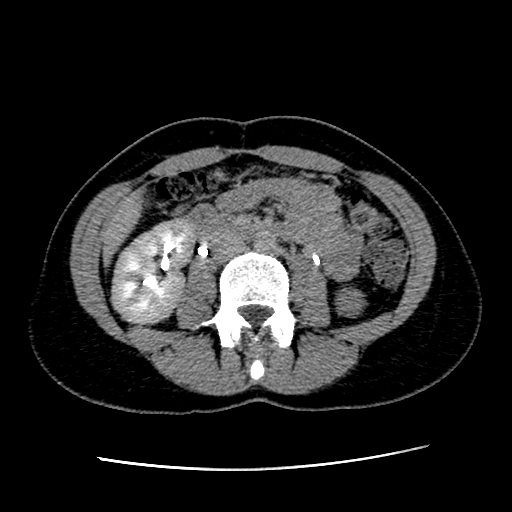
Picture 1: Axial slice of a delayed-phase CT, soft-tissue window (W 300, L 70).
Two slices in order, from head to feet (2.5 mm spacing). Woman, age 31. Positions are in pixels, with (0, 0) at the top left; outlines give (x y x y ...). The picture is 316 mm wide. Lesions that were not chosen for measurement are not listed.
[{"finding": "edge of the left renal mass", "details": "22 × 20 mm", "outline": "(343 286 351 286 356 287 364 292 366 295 367 301 364 311 359 316 356 317 347 317 337 313 334 307 333 298 334 293 338 288)"}]
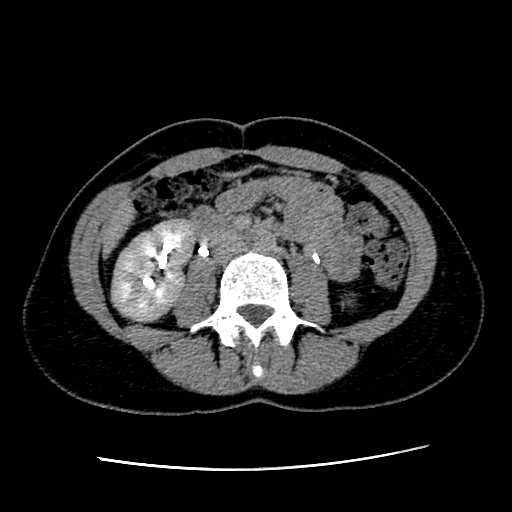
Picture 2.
[{"finding": "edge of the left renal mass", "details": "13 mm in long axis", "outline": "(349 290 356 293 358 298 358 305 353 310 345 309 340 304 340 299 342 294)"}]